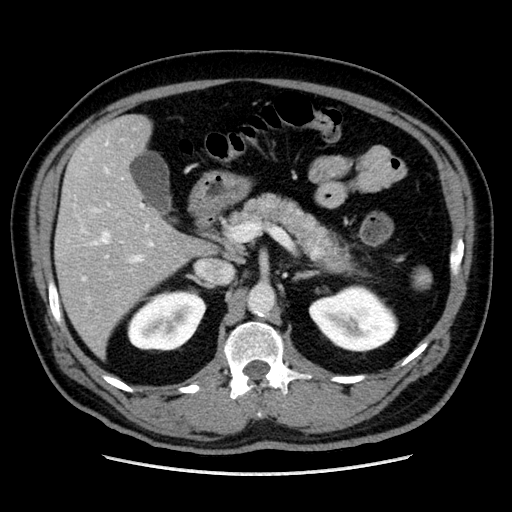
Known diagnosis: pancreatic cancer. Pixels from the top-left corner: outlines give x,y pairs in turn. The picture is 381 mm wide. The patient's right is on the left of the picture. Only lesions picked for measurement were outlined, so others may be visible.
Measured lesion: A pancreatic mass is seen (2.6 × 1.9 cm); outline (336,247,341,247,347,251,347,268,343,272,326,271,319,267,314,262,314,260,324,252).
Axial slice of a CT, soft-tissue window (W 360, L 60).